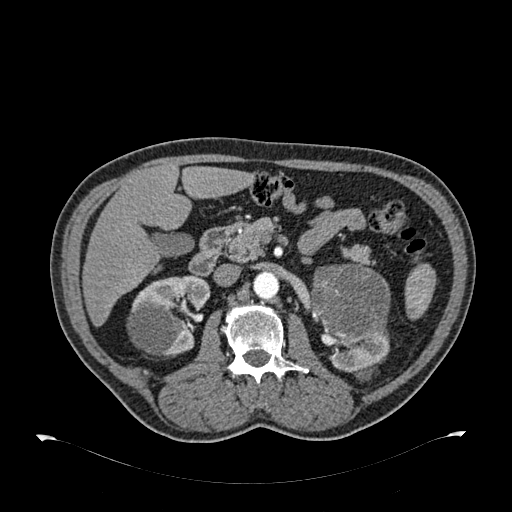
Picture 1: Contrast-enhanced CT (arterial phase), axial slice, soft-tissue window (W 400, L 40). 458 mm wide.
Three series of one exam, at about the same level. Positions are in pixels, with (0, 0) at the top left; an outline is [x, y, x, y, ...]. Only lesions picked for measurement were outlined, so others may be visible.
Measured lesion: A left renal mass is seen (8.3 cm in long axis, averaging 25 HU); outline [360, 265, 382, 276, 389, 290, 389, 305, 383, 331, 347, 344, 326, 332, 313, 307, 311, 296, 314, 273, 317, 267].
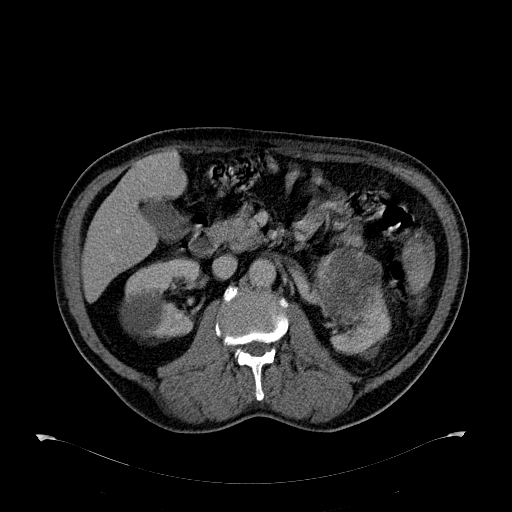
Picture 2: Venous-phase CT, axial slice, soft-tissue window (W 400, L 90), mean of 3 thin slices. 458 mm wide.
Left renal mass: 6.7 × 5.7 cm, about 30 HU; outline [338, 250, 358, 251, 367, 255, 379, 268, 379, 298, 370, 313, 359, 321, 347, 321, 325, 302, 318, 289, 316, 270, 319, 263].
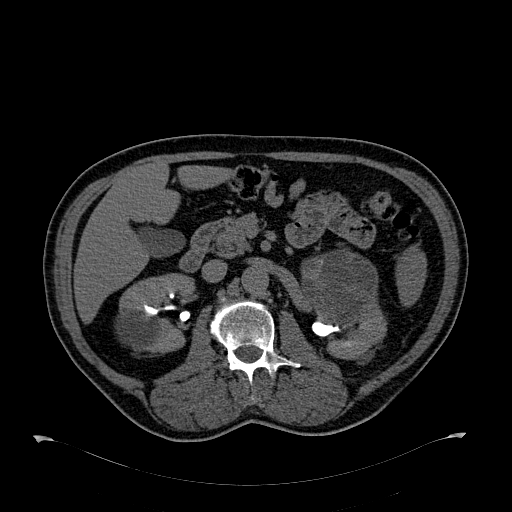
Picture 3: Axial slice of a contrast-enhanced CT (delayed phase), soft-tissue window (W 450, L 110), mean of 3 thin slices. 455 mm wide.
A left renal mass is seen (7.2 × 6.5 cm, averaging 25 HU); outline [344, 249, 361, 255, 372, 265, 378, 279, 375, 296, 370, 309, 355, 325, 336, 326, 322, 318, 308, 302, 301, 280, 305, 260, 331, 250].
The left renal mass measures 25 HU on picture 1 (arterial phase), 30 HU on picture 2 (venous phase) and 25 HU on picture 3 (delayed phase).
The left renal mass proved to be renal cell carcinoma of the clear cell type.